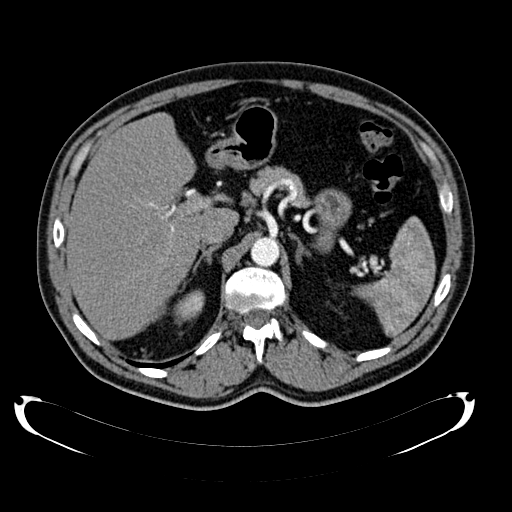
Picture 1: Axial slice of a contrast-enhanced CT (arterial phase), soft-tissue window (W 350, L 50), mean of 3 thin slices.
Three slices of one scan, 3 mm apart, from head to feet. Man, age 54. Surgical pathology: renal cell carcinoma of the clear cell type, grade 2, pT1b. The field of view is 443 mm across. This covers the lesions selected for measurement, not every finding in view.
- Outer part of the mass in the right kidney: 17 mm in long axis
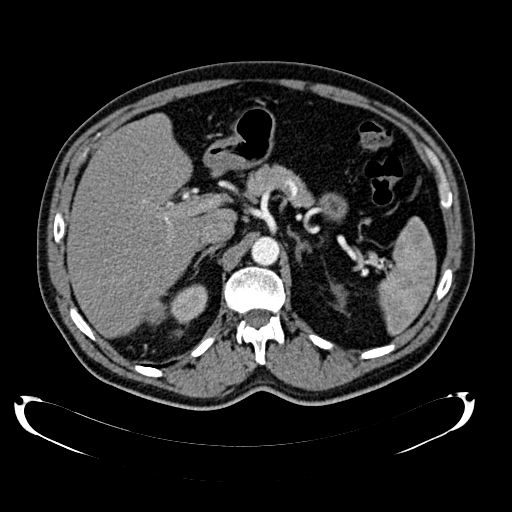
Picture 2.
- Edge of the mass in the right kidney: 21 mm in long axis
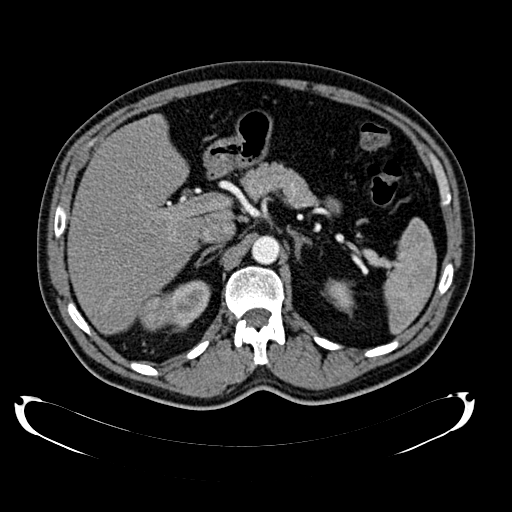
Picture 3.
- Mass in the right kidney: 33 mm in long axis, about 65 HU